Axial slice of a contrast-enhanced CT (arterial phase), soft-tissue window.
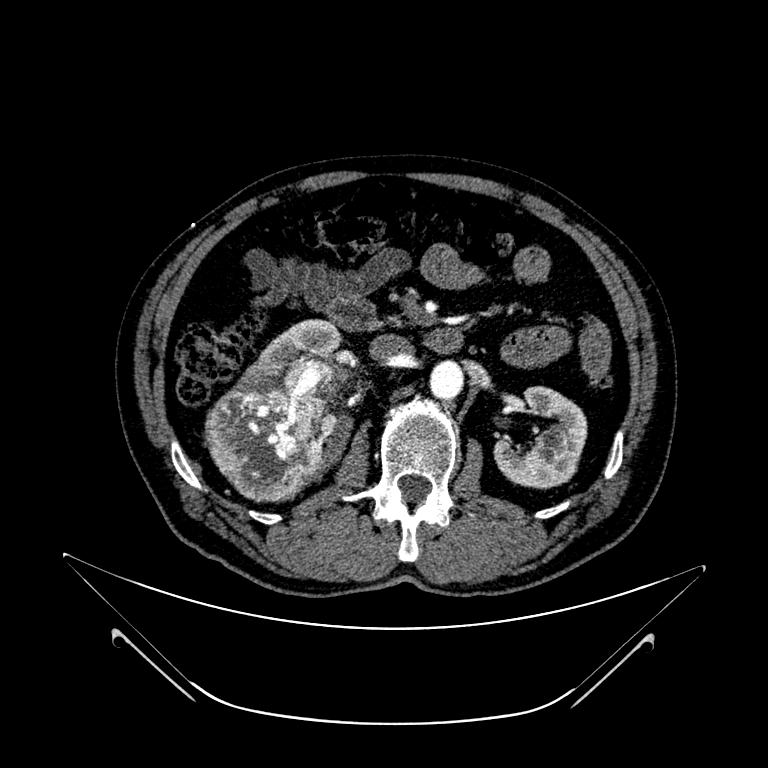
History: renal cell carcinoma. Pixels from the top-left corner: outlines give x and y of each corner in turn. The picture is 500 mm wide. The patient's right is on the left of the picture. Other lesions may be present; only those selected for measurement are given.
[{"finding": "outlined region in the right kidney", "details": "105 × 91 mm", "outline": "<outline>268 344 286 344 297 346 327 364 335 372 338 392 331 411 351 417 353 426 341 458 315 482 287 499 261 501 243 496 220 472 209 451 205 434 206 421 213 405 237 382</outline>"}, {"finding": "mass in the left kidney", "details": "32 × 22 mm", "outline": "<outline>559 425 564 428 567 437 567 447 564 456 555 466 547 469 539 469 534 467 530 453 536 437 550 426</outline>"}]